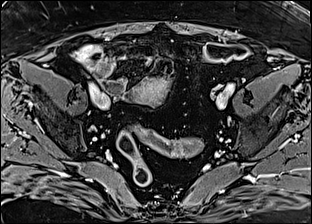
Fat-suppressed T1-weighted MRI, axial slice.
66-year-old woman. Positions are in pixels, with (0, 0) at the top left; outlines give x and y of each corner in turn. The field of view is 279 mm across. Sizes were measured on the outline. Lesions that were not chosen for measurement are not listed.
- Outer part of the uterus: 39 × 25 mm; <outline>158 77 166 77 170 80 170 84 163 101 157 106 139 104 132 101 130 93 131 89 147 80</outline>